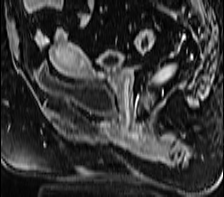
Sagittal reformat of a post-contrast fat-suppressed T1-weighted MRI.
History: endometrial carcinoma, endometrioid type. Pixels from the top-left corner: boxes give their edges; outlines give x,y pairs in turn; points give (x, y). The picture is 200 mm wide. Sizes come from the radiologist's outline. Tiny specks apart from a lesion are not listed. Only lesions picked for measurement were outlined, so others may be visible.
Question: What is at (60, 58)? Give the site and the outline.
Answer: Uterus (wall and tumor together) (part 1 of 2), 45 × 29 mm; outline (57,40,68,40,80,47,90,60,89,66,93,72,87,77,62,75,50,62,48,55,50,47).
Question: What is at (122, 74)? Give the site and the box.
Answer: Uterus (wall and tumor together) (part 2 of 2), 10 × 1 mm; box (left=116, top=74, right=127, bottom=75).